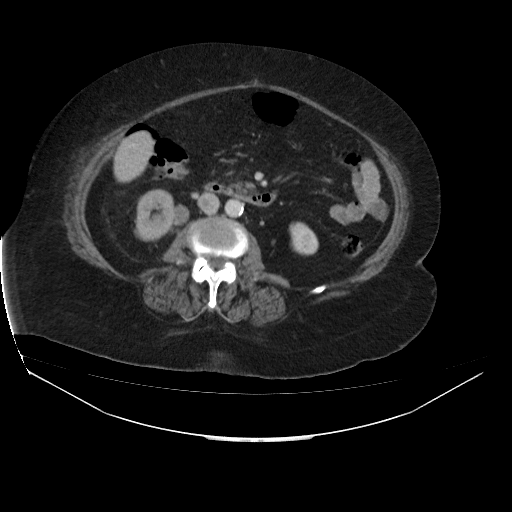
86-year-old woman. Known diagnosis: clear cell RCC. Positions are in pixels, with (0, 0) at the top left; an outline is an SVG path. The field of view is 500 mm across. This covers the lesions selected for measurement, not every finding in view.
- Edge of the outlined region in the right kidney: 17 × 8 mm; outline M134 229L140 230L146 233L148 240L138 237L134 232Z
Axial slice of a contrast-enhanced CT (venous phase), soft-tissue window.